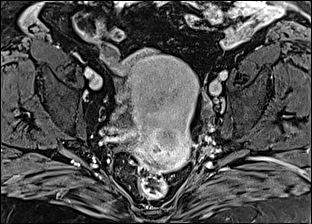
Picture 1: Post-contrast fat-suppressed T1-weighted MRI, axial slice.
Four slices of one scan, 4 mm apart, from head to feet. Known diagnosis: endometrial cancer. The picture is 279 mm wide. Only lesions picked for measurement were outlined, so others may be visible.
The picture shows the uterus (wall and tumor together), 105 × 64 mm.
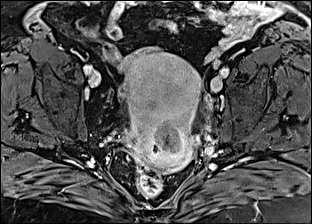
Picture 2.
The uterus (wall and tumor together) is seen (109 × 67 mm).
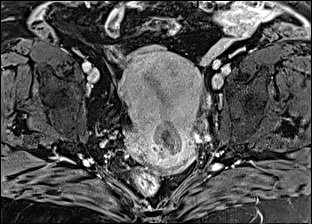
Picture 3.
Uterus (wall and tumor together): 112 × 76 mm.
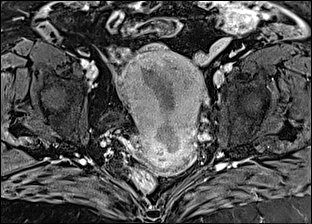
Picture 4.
The uterus (wall and tumor together) is seen (113 × 76 mm).